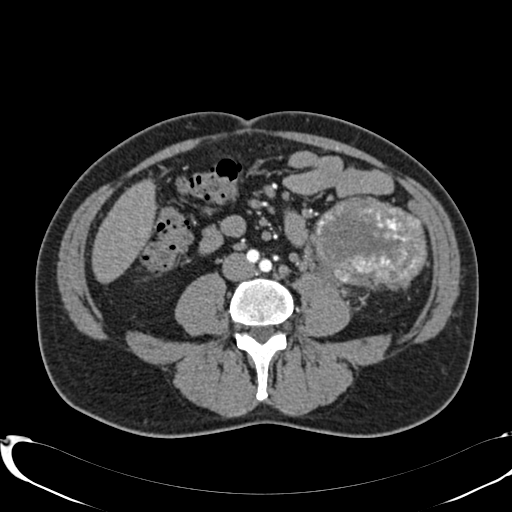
Picture 1: Axial slice of a contrast-enhanced CT (arterial phase), soft-tissue window, mean of 3 thin slices.
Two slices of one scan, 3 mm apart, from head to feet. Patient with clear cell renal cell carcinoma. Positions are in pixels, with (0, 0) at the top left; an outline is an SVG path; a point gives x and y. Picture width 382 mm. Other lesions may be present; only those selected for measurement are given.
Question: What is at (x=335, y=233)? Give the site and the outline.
Answer: Region outlined for the tumor in the left kidney, 85 × 66 mm; outline M356 198L375 199L405 210L418 219L423 230L425 256L421 268L402 289L352 284L342 280L323 267L316 251L315 231L323 215L335 205Z.
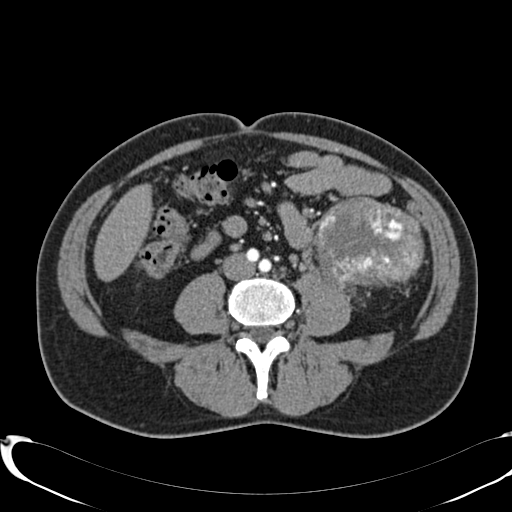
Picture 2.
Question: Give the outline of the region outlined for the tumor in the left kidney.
Answer: Outline M367 198L407 213L417 224L422 238V258L417 270L403 282L391 287L344 284L328 274L318 259L315 241L319 224L330 208L346 200Z, 82 mm in long axis.